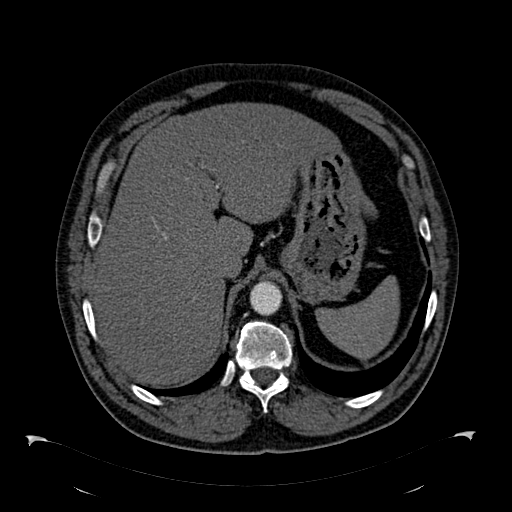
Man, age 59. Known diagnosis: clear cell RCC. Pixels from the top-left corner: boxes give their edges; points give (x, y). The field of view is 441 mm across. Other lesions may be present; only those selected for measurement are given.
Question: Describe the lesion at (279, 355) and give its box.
Answer: Spinal lesion, 8 mm in long axis; box (left=277, top=353, right=286, bottom=360).
Contrast-enhanced CT, axial slice, soft-tissue window (W 450, L 110), mean of 3 thin slices.